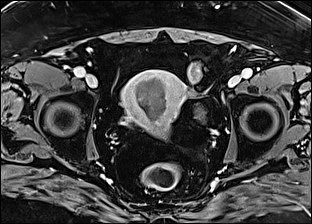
Picture 1: Fat-suppressed T1-weighted MRI, axial slice. 279 mm wide.
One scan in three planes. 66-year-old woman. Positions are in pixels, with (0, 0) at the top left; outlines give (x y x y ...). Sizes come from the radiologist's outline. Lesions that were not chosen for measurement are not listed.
The uterus with the tumor inside it is seen (6.7 × 5.8 cm); outline (153 69 167 71 176 75 186 87 186 97 171 123 167 141 149 133 133 121 122 102 121 93 125 84 139 72).
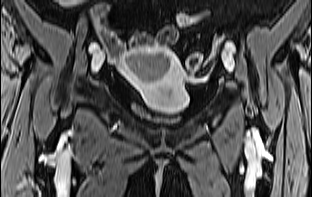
Picture 2: Coronal reformat of a fat-suppressed T1-weighted MRI. 279 mm wide.
The picture shows the uterus with the tumor inside it, 7.5 × 5.0 cm; outline (155 43 168 45 174 52 186 74 182 82 188 94 188 103 182 111 175 115 166 115 152 111 145 104 139 92 117 68 120 56 130 47).
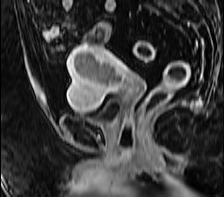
Picture 3: Sagittal reformat of a fat-suppressed T1-weighted MRI. 200 mm wide.
Uterus with the tumor inside it: 6.9 cm in long axis; outline (80 45 103 45 140 77 135 81 133 86 109 92 95 111 81 113 74 111 67 99 67 90 72 79 68 71 67 58 71 49).
Whole uterus with the tumor inside it: 6.7 × 5.8 cm across and 6.6 cm from top to bottom; volume about 96 mL.
Tissue diagnosis of the tumor in the uterus: endometrioid endometrial carcinoma.